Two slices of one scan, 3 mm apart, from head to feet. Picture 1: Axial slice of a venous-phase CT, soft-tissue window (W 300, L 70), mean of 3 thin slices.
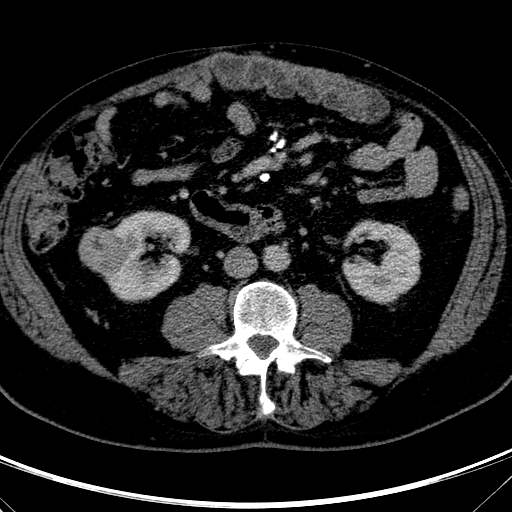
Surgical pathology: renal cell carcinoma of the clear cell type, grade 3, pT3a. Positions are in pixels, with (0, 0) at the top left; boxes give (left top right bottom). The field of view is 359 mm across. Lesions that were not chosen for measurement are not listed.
The picture shows a tumor in the right kidney, 3.6 × 3.1 cm, mean 65 HU; box (79 228 129 273).
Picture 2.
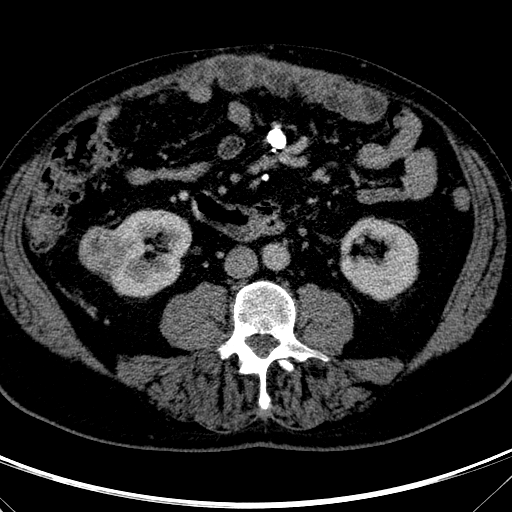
The picture shows a tumor in the right kidney, 3.6 cm in long axis, averaging 65 HU; box (78 226 127 272).